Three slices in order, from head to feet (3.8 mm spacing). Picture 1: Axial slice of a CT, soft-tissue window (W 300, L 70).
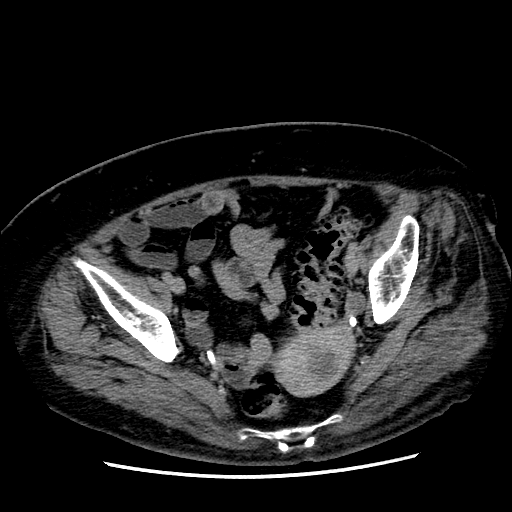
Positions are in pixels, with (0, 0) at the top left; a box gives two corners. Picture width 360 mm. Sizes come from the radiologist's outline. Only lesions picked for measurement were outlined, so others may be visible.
FINDINGS: A tumor in the uterus is seen (29 × 26 mm, mean 60 HU); box x1=304 y1=344 x2=341 y2=381.
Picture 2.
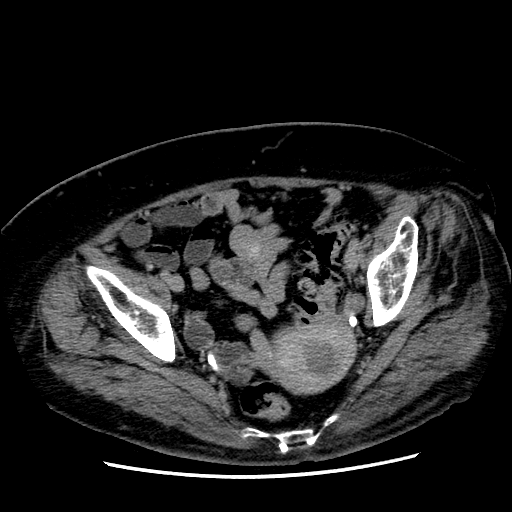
FINDINGS: Tumor in the uterus: 35 mm in long axis, about 60 HU; box x1=298 y1=335 x2=341 y2=379.
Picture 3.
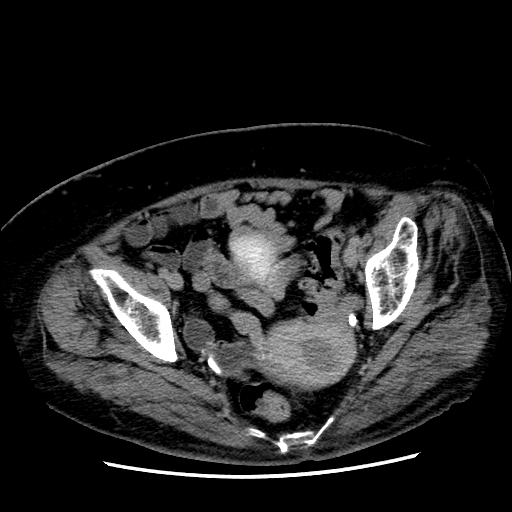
FINDINGS: Tumor in the uterus: 33 × 26 mm, averaging 65 HU; box x1=298 y1=335 x2=340 y2=373.
IMPRESSION: Pathology of the tumor in the uterus: endometrioid endometrial carcinoma.